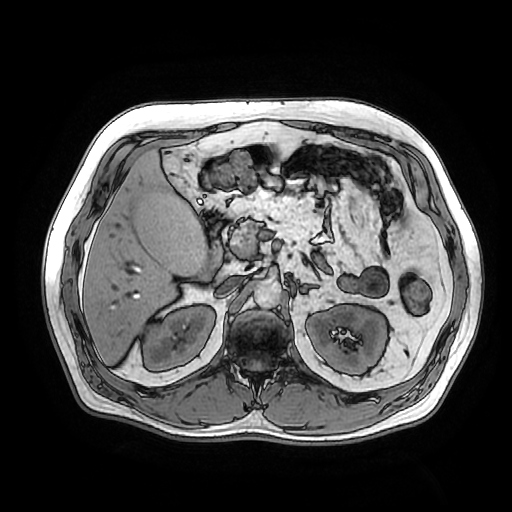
Axial slice of an opposed-phase T1-weighted MRI.
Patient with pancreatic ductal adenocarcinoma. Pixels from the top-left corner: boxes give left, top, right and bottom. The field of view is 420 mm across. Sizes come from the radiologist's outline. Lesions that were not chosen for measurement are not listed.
- Tumor in the head of the pancreas: 2.3 × 1.4 cm; <box>229 241 256 258</box>